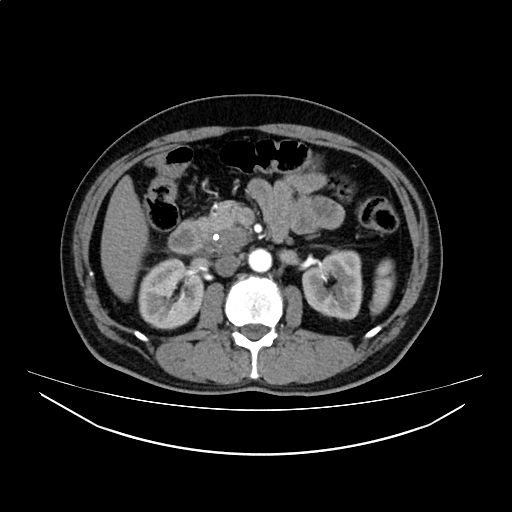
Axial slice of a contrast-enhanced CT, soft-tissue window (W 350, L 50).
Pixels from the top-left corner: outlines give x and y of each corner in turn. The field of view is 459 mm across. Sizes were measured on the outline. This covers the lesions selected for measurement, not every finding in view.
[{"finding": "tumor in the head of the pancreas", "details": "28 × 22 mm, mean 50 HU", "outline": "<outline>232 228 242 229 247 236 246 243 236 252 230 254 222 252 219 248 218 243 222 233</outline>"}]
Pathology of the tumor in the head of the pancreas: ductal adenocarcinoma of the pancreas.